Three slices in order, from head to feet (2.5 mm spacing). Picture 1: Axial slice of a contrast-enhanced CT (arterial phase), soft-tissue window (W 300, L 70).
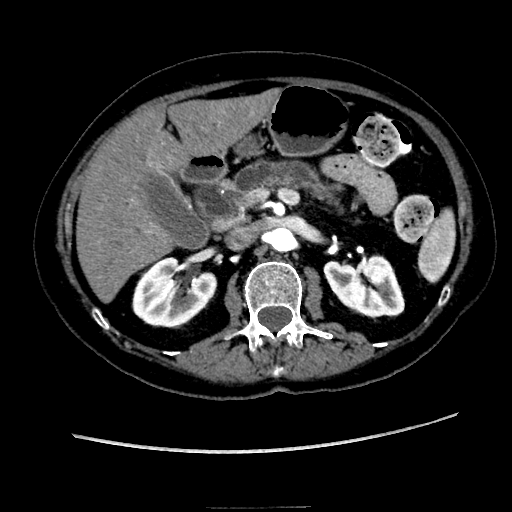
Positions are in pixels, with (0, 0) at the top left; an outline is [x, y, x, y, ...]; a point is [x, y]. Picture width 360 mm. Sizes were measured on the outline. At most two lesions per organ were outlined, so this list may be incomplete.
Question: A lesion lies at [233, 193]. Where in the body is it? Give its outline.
Answer: Edge of the mass in the head of the pancreas, 16 × 10 mm; outline [224, 190, 232, 190, 242, 193, 244, 198, 241, 203, 236, 205, 226, 201, 222, 193].
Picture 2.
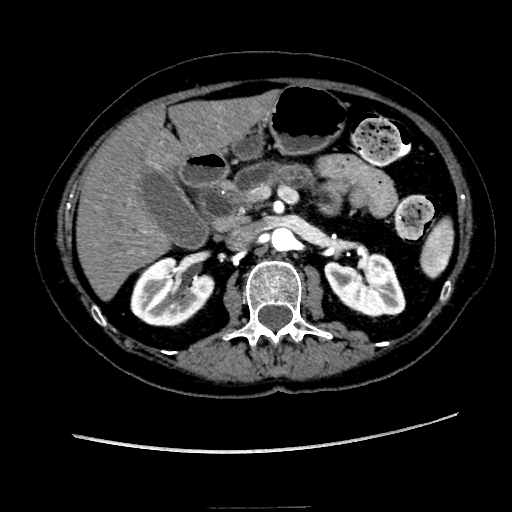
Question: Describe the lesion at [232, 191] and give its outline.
Answer: Edge of the mass in the head of the pancreas, 18 × 13 mm; outline [236, 186, 247, 195, 247, 199, 245, 202, 231, 204, 224, 198, 223, 191, 228, 187].
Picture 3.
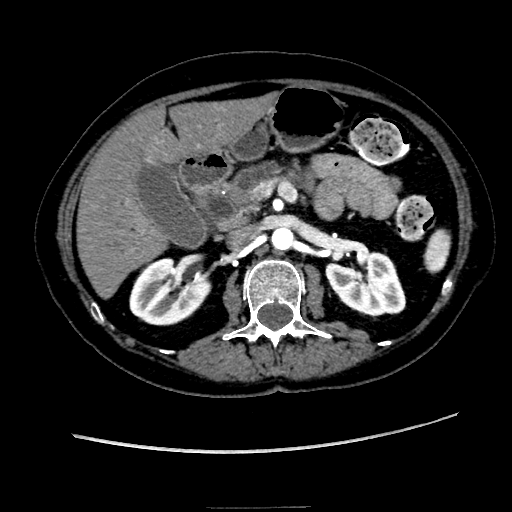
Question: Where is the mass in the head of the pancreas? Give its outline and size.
Answer: Outline [235, 181, 241, 182, 250, 193, 249, 202, 240, 206, 233, 204, 225, 192, 225, 186], 20 × 15 mm, mean 65 HU.
Pathology of the mass in the head of the pancreas: pancreatic ductal adenocarcinoma.